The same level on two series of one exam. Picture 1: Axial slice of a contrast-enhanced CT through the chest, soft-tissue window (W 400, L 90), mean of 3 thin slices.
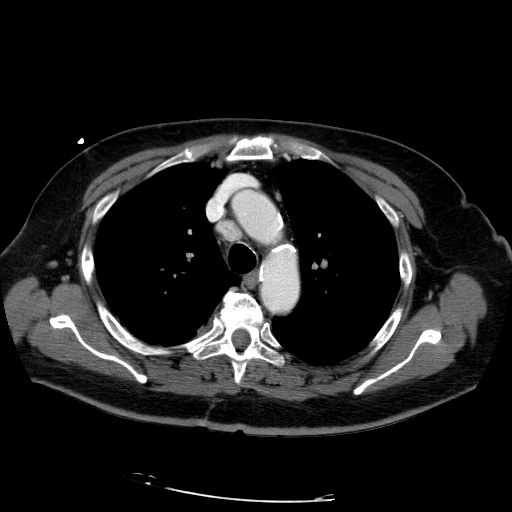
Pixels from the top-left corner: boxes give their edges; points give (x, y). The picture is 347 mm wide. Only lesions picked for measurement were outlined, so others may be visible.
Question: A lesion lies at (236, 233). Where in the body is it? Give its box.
Answer: Mediastinal lymph node, 15 mm in short axis, mean 160 HU; box (left=215, top=219, right=242, bottom=241).
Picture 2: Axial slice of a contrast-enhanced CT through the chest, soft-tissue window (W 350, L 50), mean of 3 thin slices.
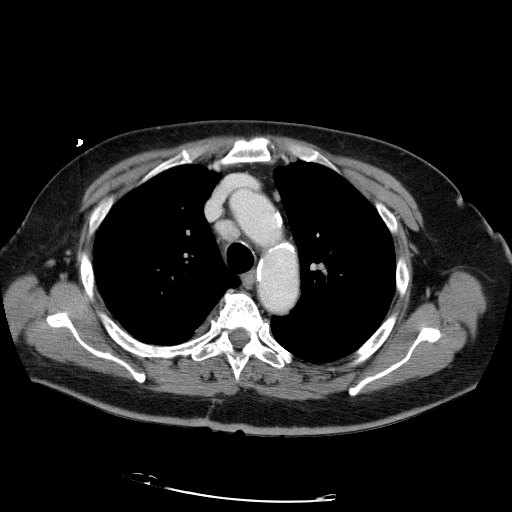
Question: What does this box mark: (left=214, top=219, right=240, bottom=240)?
Answer: Mediastinal lymph node, 13 mm in short axis, about 120 HU.
Mean attenuation of the mediastinal lymph node: 160 HU on picture 1 and 120 HU on picture 2.